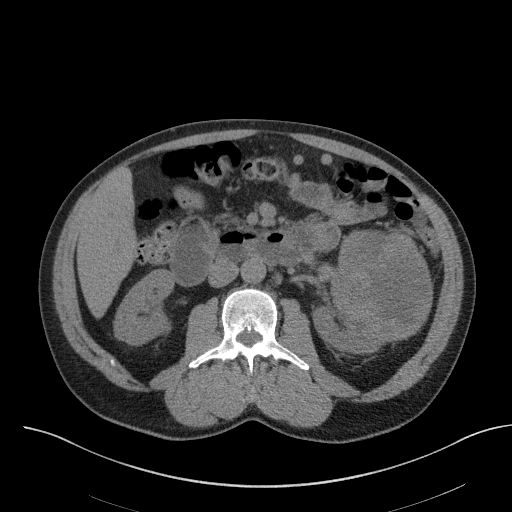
Picture 1: CT without IV contrast, axial slice, soft-tissue window.
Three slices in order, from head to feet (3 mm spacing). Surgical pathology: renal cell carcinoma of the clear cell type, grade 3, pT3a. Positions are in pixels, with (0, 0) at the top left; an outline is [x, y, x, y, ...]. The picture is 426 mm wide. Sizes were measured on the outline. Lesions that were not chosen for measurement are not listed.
FINDINGS: Left renal mass: 9.9 cm in long axis; outline [357, 231, 400, 232, 411, 237, 418, 247, 431, 284, 431, 301, 425, 321, 410, 336, 401, 339, 382, 337, 346, 314, 335, 303, 331, 280, 341, 245, 349, 234].
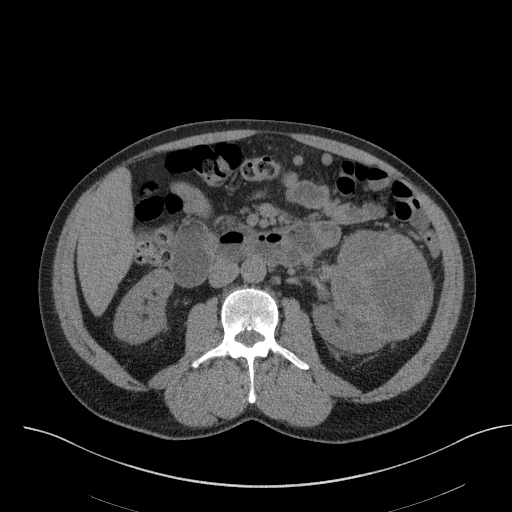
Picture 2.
FINDINGS: A left renal mass is seen (9.8 × 8.2 cm); outline [358, 231, 396, 232, 411, 240, 420, 251, 431, 284, 431, 300, 424, 321, 411, 334, 394, 339, 379, 335, 346, 313, 334, 301, 332, 276, 342, 244, 349, 234].
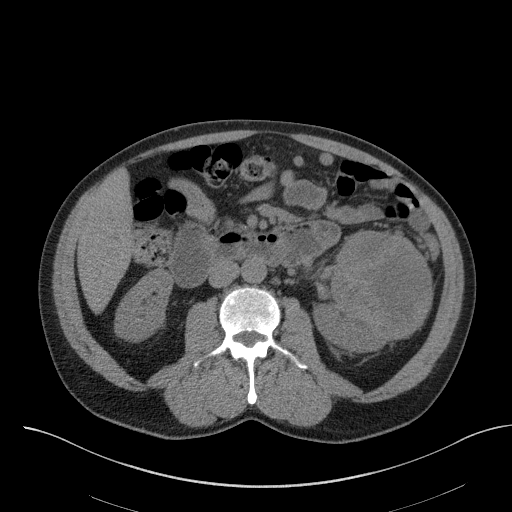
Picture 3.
FINDINGS: A left renal mass is seen (9.7 × 8.1 cm); outline [359, 231, 395, 234, 410, 242, 420, 253, 428, 269, 432, 290, 428, 312, 414, 332, 392, 339, 380, 336, 346, 312, 334, 299, 332, 274, 343, 243, 350, 234].